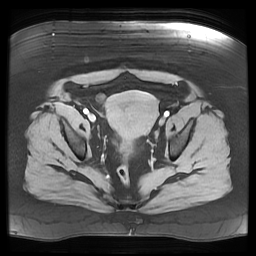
Fat-suppressed T1-weighted MRI, axial slice.
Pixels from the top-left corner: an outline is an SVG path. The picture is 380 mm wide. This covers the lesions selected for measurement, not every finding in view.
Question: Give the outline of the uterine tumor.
Answer: Outline M138 100L134 104L126 107L124 111L117 104L118 101Z, 3.3 cm in long axis.
The uterine tumor proved to be endometrial carcinoma, endometrioid type.